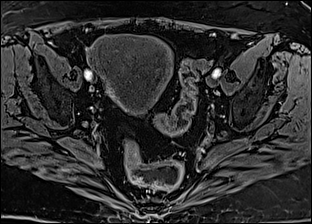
Picture 1: Axial slice of a post-contrast fat-suppressed T1-weighted MRI.
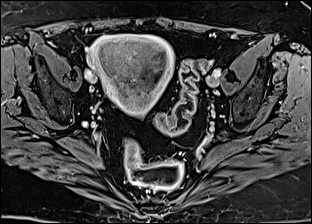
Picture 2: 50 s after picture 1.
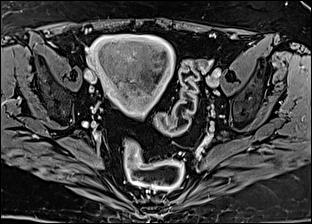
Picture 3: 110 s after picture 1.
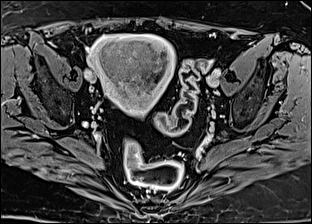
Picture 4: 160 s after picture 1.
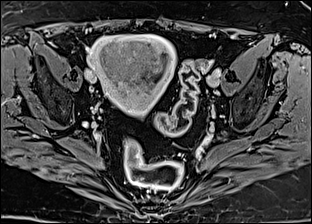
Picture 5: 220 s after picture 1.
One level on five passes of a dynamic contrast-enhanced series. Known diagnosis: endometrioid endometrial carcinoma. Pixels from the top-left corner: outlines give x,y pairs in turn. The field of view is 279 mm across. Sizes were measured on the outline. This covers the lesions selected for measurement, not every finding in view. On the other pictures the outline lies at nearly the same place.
Tumor-bearing uterus: 83 × 74 mm; outline (154,34,167,39,175,49,176,63,173,75,142,118,127,114,104,93,91,66,91,48,98,37).
Compared with picture 1, the tumor-bearing uterus has a signal of 2.2× on picture 2, 2.3× on picture 3, 2.3× on picture 4 and 2.3× on picture 5.